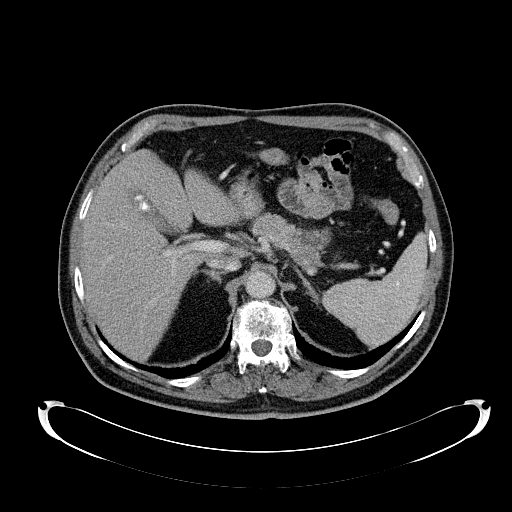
Picture 1: Axial slice of a CT, soft-tissue window (W 350, L 50).
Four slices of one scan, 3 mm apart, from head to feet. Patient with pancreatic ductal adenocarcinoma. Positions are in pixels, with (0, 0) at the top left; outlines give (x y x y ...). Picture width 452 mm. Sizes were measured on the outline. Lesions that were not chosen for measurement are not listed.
Selected for measurement: Tumor in the body of the pancreas: 35 mm in long axis, averaging 50 HU; outline (298 230 318 230 323 232 325 239 322 251 315 261 306 262 296 257 287 247 287 240 290 232).
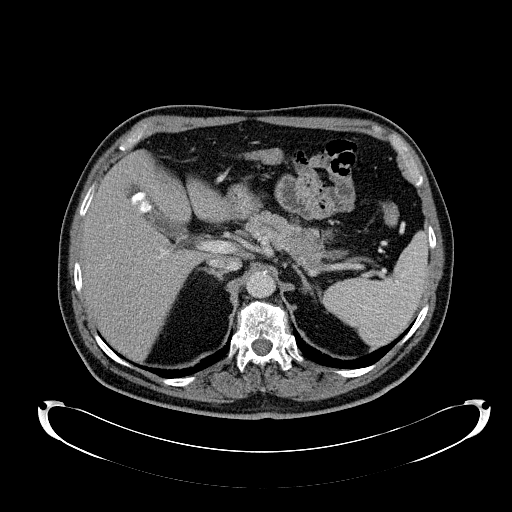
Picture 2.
The picture shows a tumor in the body of the pancreas, 41 × 26 mm, mean 65 HU; outline (300 226 313 232 320 242 321 251 313 268 304 267 294 253 284 245 285 235 289 228).
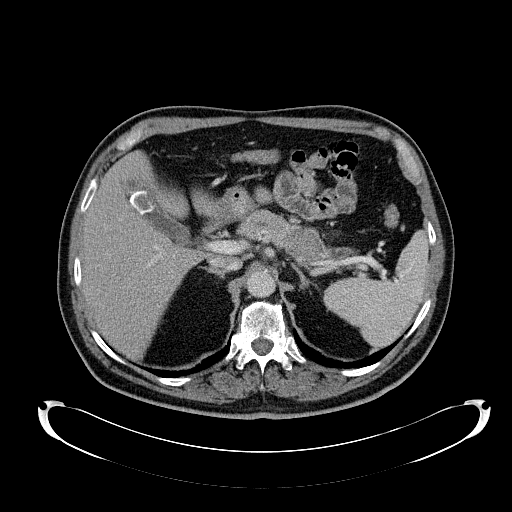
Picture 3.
The picture shows a tumor in the body of the pancreas, 40 mm in long axis, mean 60 HU; outline (291 226 301 226 308 229 316 235 322 245 322 250 319 261 313 264 305 264 298 261 290 250 283 245 282 241 284 236).
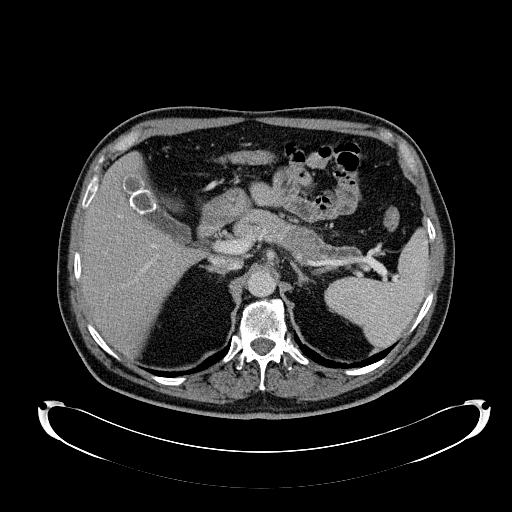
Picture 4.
A tumor in the body of the pancreas is seen (41 × 29 mm, about 55 HU); outline (290 225 305 227 318 235 323 243 321 259 303 261 293 258 281 241).